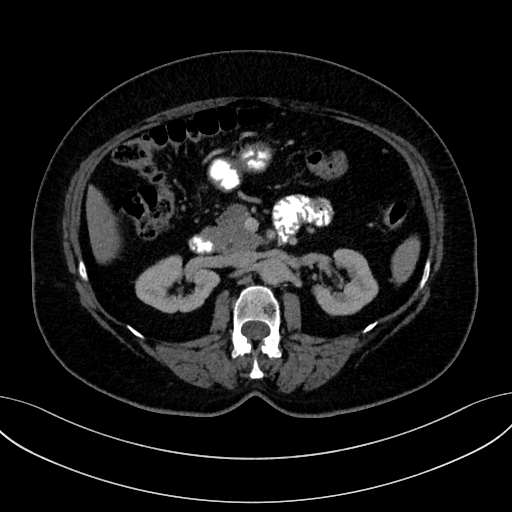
Picture 1: Venous-phase CT, axial slice, soft-tissue window (W 450, L 110), mean of 3 thin slices.
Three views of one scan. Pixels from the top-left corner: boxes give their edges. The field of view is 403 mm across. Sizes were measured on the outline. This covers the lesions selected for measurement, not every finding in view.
- Spinal lesion: 13 mm in long axis, about 50 HU; box (left=262, top=301, right=276, bottom=317)
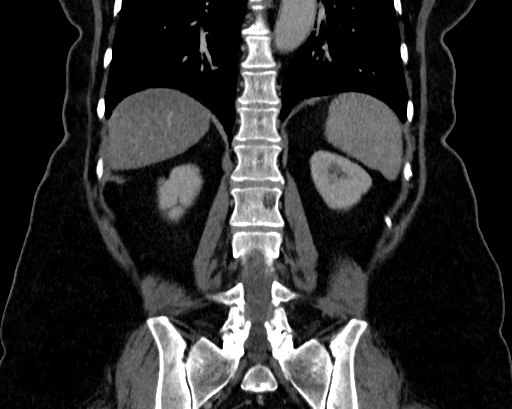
Picture 2: Coronal reformat of a contrast-enhanced CT (venous phase), soft-tissue window (W 450, L 110).
- Spinal lesion: 16 × 12 mm, about 40 HU; box (left=262, top=192, right=276, bottom=209)
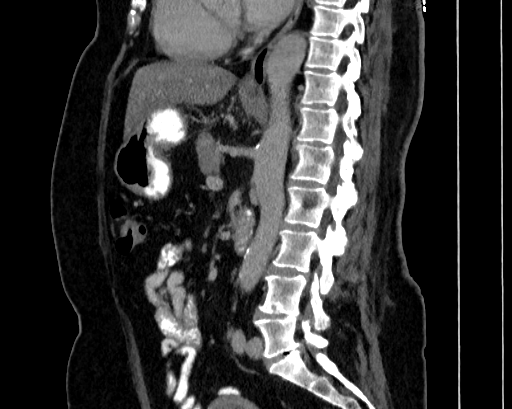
Picture 3: Sagittal reformat of a venous-phase CT, soft-tissue window (W 450, L 110).
- Spinal lesion: 18 × 14 mm, about 35 HU; box (left=301, top=192, right=318, bottom=209)
In three dimensions the spinal lesion is 14 × 12 mm across and 14 mm from top to bottom, with a volume near 1.3 mL.